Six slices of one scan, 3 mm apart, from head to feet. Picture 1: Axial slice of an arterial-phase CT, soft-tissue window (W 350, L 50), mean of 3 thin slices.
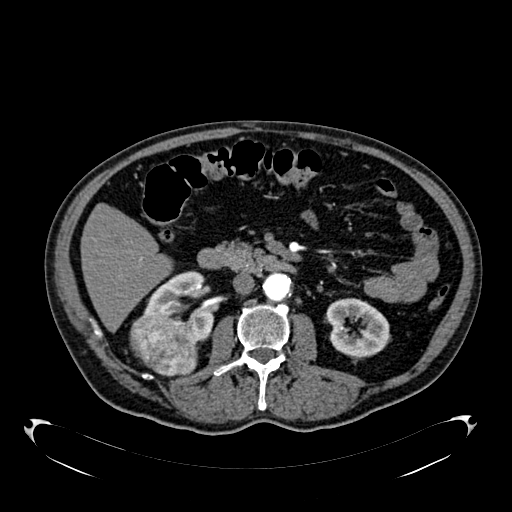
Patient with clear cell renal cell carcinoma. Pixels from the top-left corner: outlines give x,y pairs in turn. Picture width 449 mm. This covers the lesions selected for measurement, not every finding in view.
A mass in the right kidney is seen (6.7 × 4.9 cm, mean 85 HU); outline (154,315,172,318,183,323,189,331,195,348,196,360,194,368,183,374,164,374,146,365,134,353,129,342,129,333,134,321,141,317).
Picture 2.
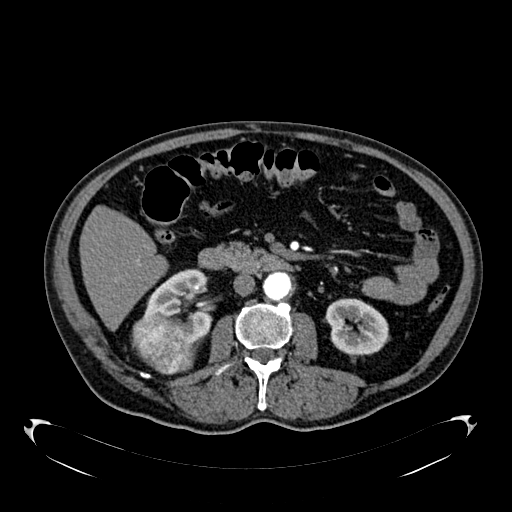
The picture shows a mass in the right kidney, 6.2 × 4.3 cm, about 90 HU; outline (154,318,183,328,192,353,188,369,168,373,146,363,132,343,132,328,135,322).
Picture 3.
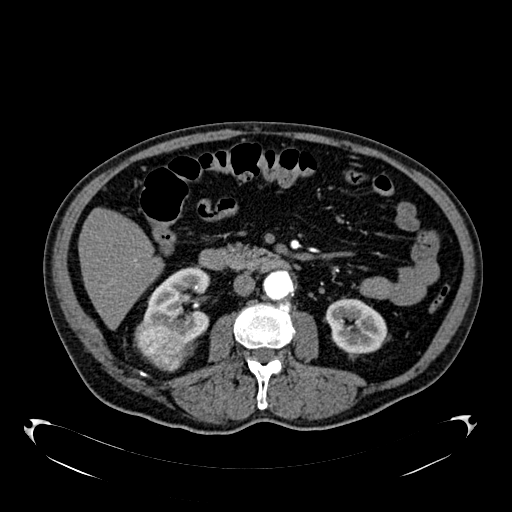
A mass in the right kidney is seen (5.3 × 3.7 cm, mean 95 HU); outline (146,321,158,323,183,336,185,352,184,361,180,368,173,371,159,369,142,355,135,339,135,331,139,323).
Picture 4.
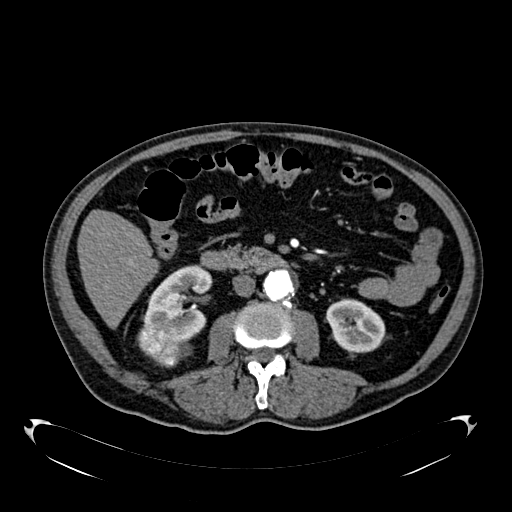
The edge of the mass in the right kidney is seen (4.5 × 2.9 cm); outline (146,325,157,326,174,335,179,347,179,359,177,365,172,367,165,367,154,361,143,352,138,341,138,333,142,326).
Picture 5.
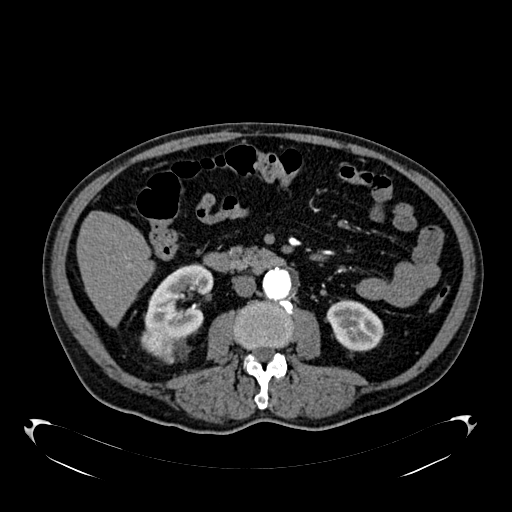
Outer part of the mass in the right kidney: 3.7 cm in long axis; outline (148,329,153,329,160,331,168,336,172,344,174,359,172,363,168,363,162,361,143,348,141,344,140,338,144,330).
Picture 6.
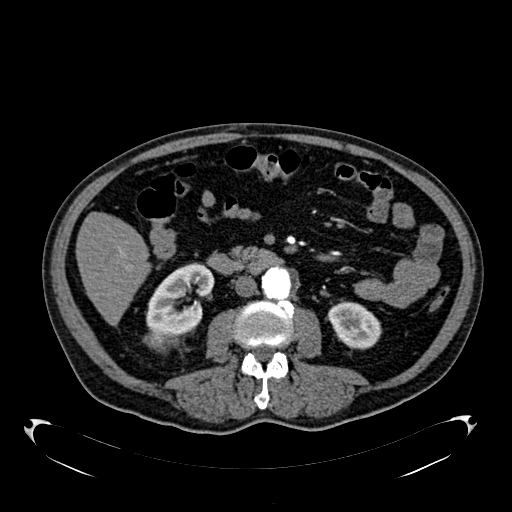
Outer part of the mass in the right kidney: 2.1 × 1.3 cm; outline (148,334,154,334,160,336,164,341,164,351,162,352,157,351,148,346,143,341,144,336).